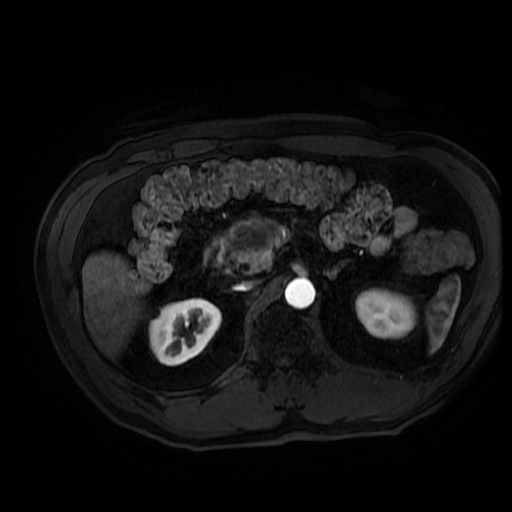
Picture 1: Axial slice of a post-contrast fat-suppressed T1-weighted MRI.
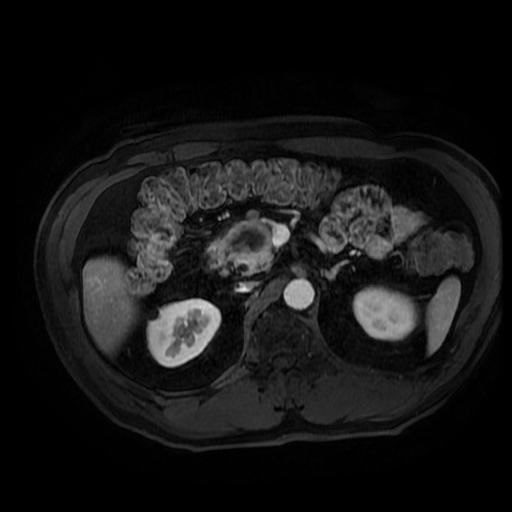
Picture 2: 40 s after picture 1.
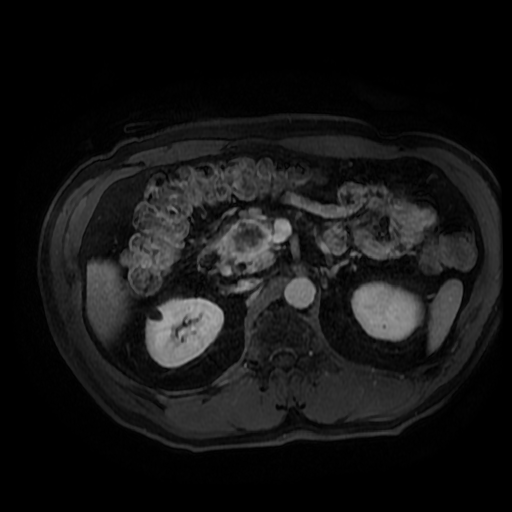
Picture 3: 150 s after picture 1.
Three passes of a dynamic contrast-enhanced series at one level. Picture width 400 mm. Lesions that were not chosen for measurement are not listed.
- Pancreatic head mass: 3.7 × 3.0 cm
Pathology of the pancreatic head mass: ductal adenocarcinoma of the pancreas.